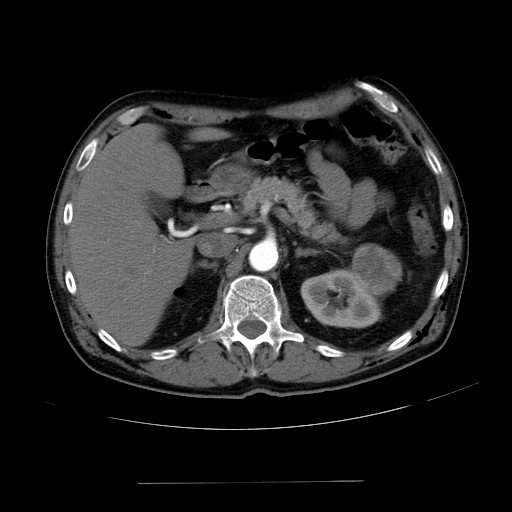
Picture 1: Contrast-enhanced CT, axial slice, soft-tissue window (W 400, L 90).
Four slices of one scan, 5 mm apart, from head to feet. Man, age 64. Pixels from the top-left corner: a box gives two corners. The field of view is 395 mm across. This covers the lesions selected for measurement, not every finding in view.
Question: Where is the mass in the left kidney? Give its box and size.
Answer: Box x1=353 y1=243 x2=402 y2=294, 4.2 × 3.4 cm, about 55 HU.
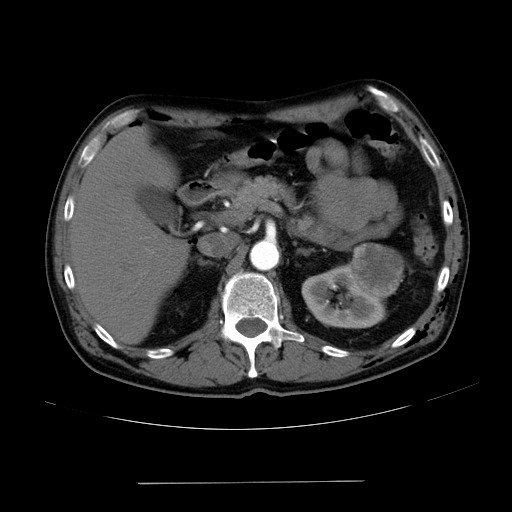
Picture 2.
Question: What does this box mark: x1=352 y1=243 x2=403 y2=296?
Answer: Mass in the left kidney, 4.6 × 4.0 cm, mean 55 HU.
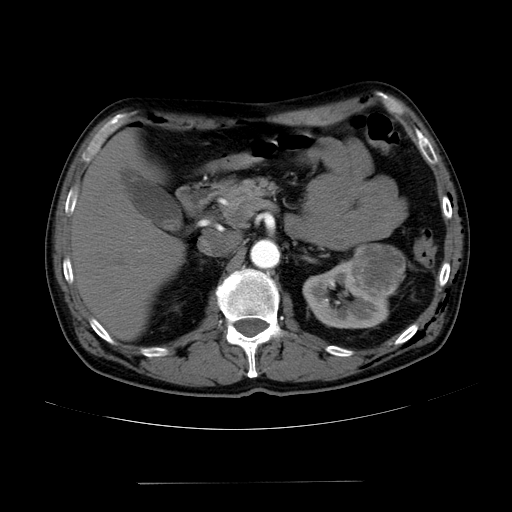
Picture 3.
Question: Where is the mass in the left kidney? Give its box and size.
Answer: Box x1=354 y1=244 x2=405 y2=295, 4.4 × 4.0 cm, about 50 HU.
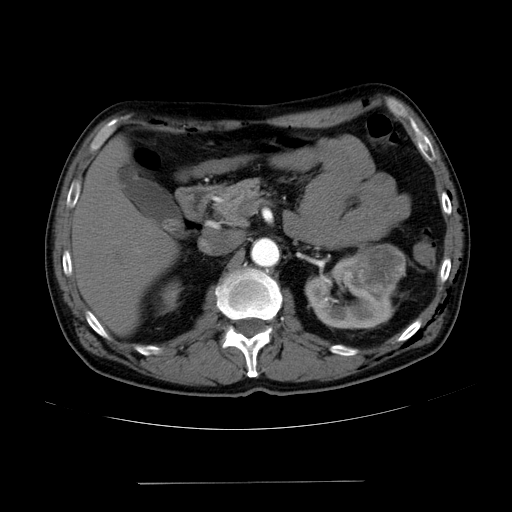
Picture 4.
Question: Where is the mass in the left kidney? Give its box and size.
Answer: Box x1=356 y1=243 x2=405 y2=295, 4.5 × 4.0 cm, averaging 55 HU.
Pathology of the mass in the left kidney: clear cell renal cell carcinoma.